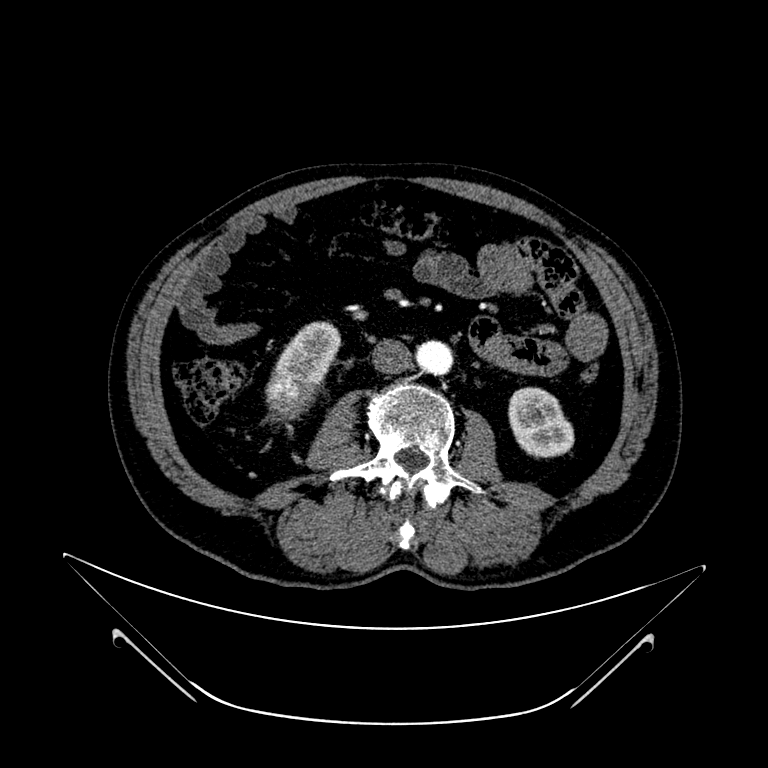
Picture 1: Arterial-phase CT, axial slice, soft-tissue window.
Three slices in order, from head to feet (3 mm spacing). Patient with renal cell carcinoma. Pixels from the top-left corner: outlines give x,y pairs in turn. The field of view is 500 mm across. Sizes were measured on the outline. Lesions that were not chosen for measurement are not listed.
FINDINGS: The picture shows the outer part of the outlined region in the right kidney, 3.8 cm in long axis; outline (284,373,305,375,312,379,316,386,316,398,310,408,292,421,282,424,273,422,268,416,265,403,265,388,269,379,273,375).
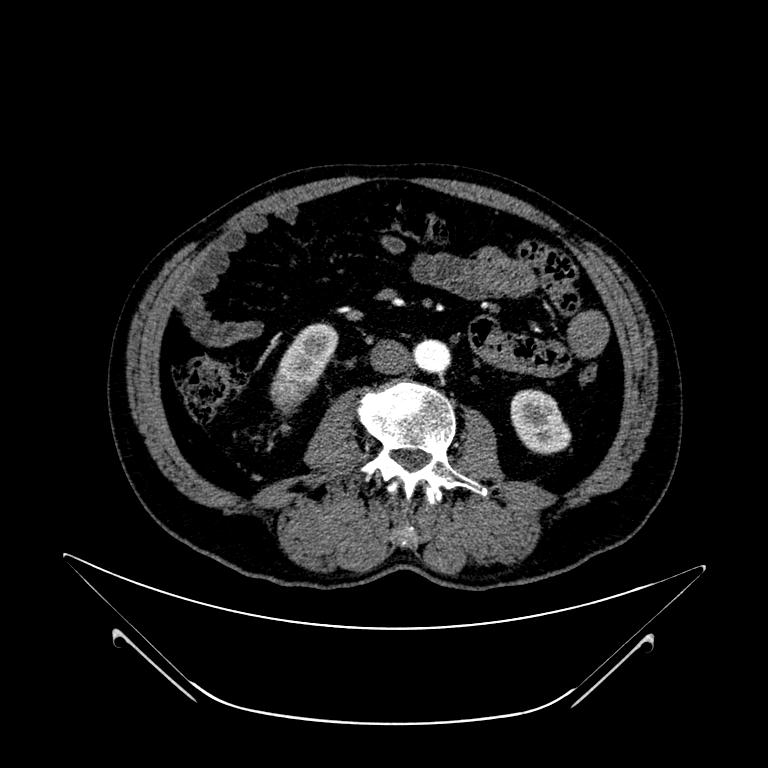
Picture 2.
FINDINGS: Edge of the outlined region in the right kidney: 2.8 × 2.5 cm; outline (275,377,285,377,306,381,310,387,309,394,304,403,290,414,284,416,278,415,270,396,269,388,271,381).
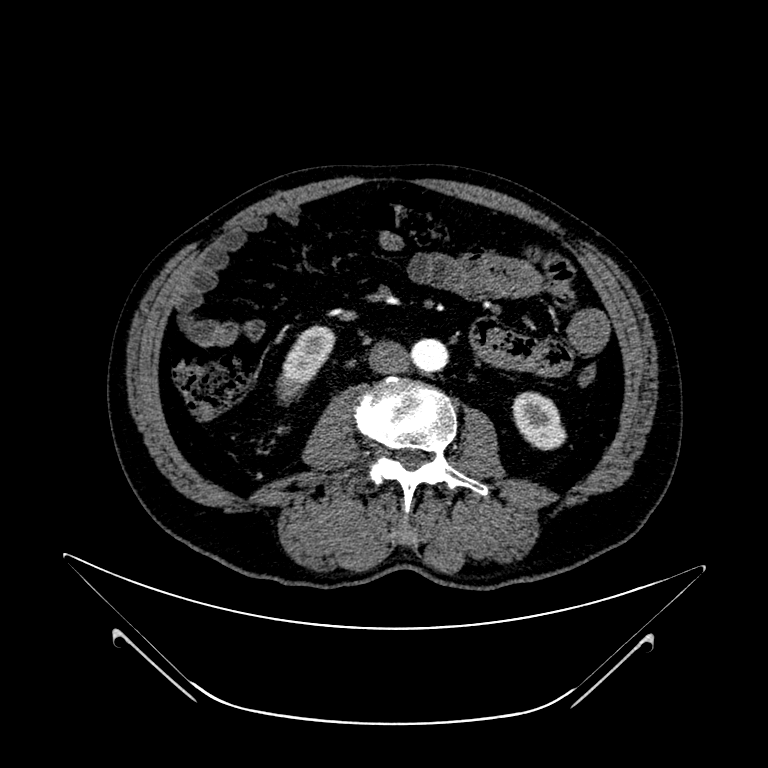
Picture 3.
FINDINGS: Edge of the outlined region in the right kidney: 2.0 × 1.9 cm; outline (282,377,298,380,302,385,303,390,299,397,287,406,282,406,277,403,275,393,275,382,277,378).